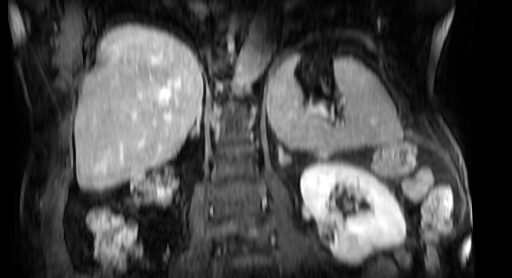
Post-contrast fat-suppressed T1-weighted MRI, coronal reformat.
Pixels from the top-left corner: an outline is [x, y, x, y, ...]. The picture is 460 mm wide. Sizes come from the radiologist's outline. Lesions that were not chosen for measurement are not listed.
[{"finding": "mass in the left kidney", "details": "38 × 26 mm", "outline": "[341, 238, 357, 238, 368, 243, 371, 247, 371, 252, 365, 257, 358, 266, 354, 266, 352, 264, 340, 261, 333, 256, 330, 244]"}]
The mass in the left kidney proved to be renal cell carcinoma of the clear cell type.